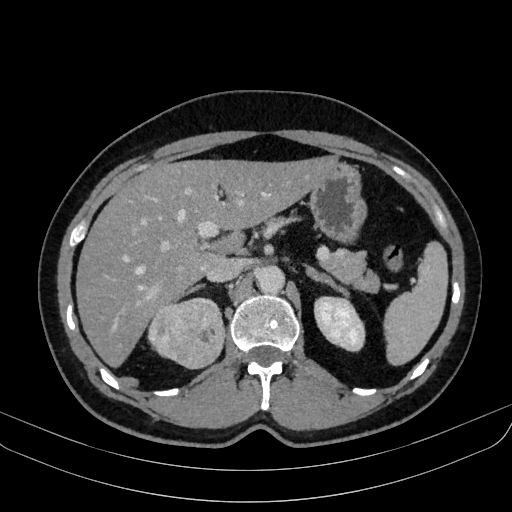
Picture 1: Axial slice of a venous-phase CT, soft-tissue window.
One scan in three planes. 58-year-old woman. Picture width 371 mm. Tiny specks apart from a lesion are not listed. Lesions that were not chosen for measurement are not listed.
Measured lesion: The picture shows a right renal mass (no. 1), 51 × 43 mm.
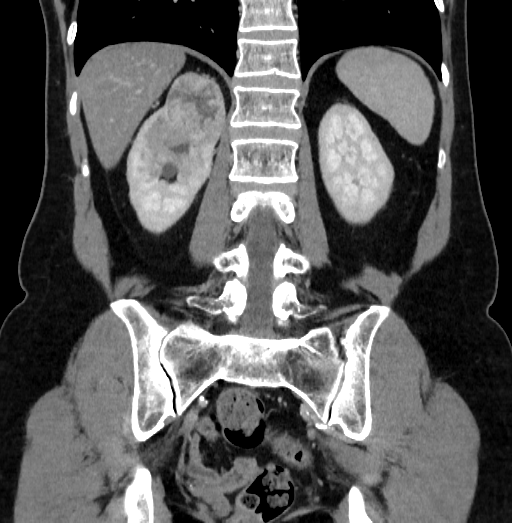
Picture 2: Venous-phase CT, coronal reformat, soft-tissue window.
The picture shows the outer part of the right renal mass (no. 2), 9 × 3 mm. The picture shows a right renal mass (no. 1), 57 × 44 mm.
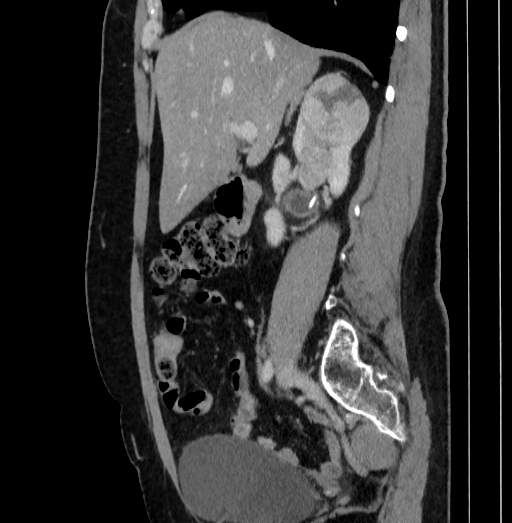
Picture 3: Sagittal reformat of a contrast-enhanced CT (venous phase), soft-tissue window.
Right renal mass (no. 2): 34 × 21 mm. A right renal mass (no. 1) is seen (55 mm in long axis).
In three dimensions the right renal mass (no. 1) is 51 × 44 mm across and 54 mm from top to bottom, with a volume near 58 mL.
Pathology of the right renal mass (no. 1): clear cell renal cell carcinoma.